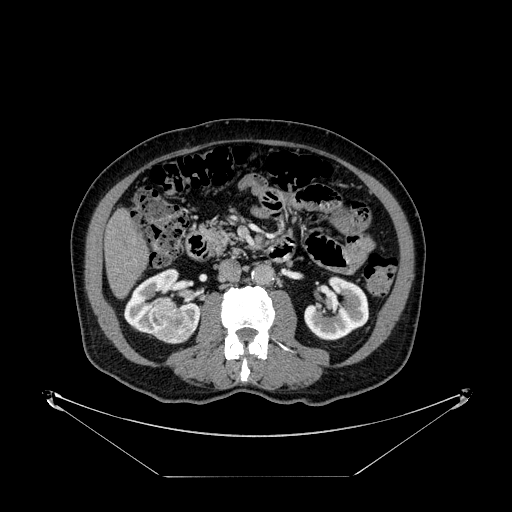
Picture 1: Axial slice of a contrast-enhanced CT, soft-tissue window (W 350, L 50), mean of 5 thin slices.
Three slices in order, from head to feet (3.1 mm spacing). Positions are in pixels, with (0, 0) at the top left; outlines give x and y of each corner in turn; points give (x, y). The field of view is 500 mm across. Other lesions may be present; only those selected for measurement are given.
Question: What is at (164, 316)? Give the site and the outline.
Answer: Mass in the right kidney, 4.9 × 3.6 cm, mean 115 HU; <outline>167 297 171 298 176 307 185 313 189 319 192 325 192 329 190 335 186 339 180 342 174 343 161 340 155 336 153 328 149 319 149 313 154 301 159 298</outline>.
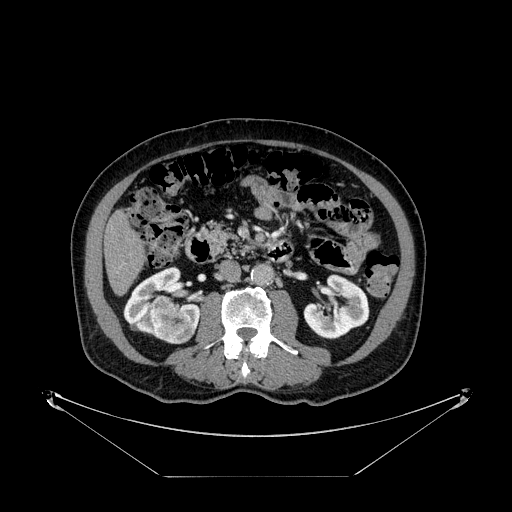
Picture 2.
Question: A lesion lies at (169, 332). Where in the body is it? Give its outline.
Answer: Mass in the right kidney, 5.1 cm in long axis, mean 105 HU; <outline>161 296 168 297 175 307 190 318 193 322 194 328 189 339 183 342 174 343 165 341 155 335 151 319 151 307 156 298</outline>.
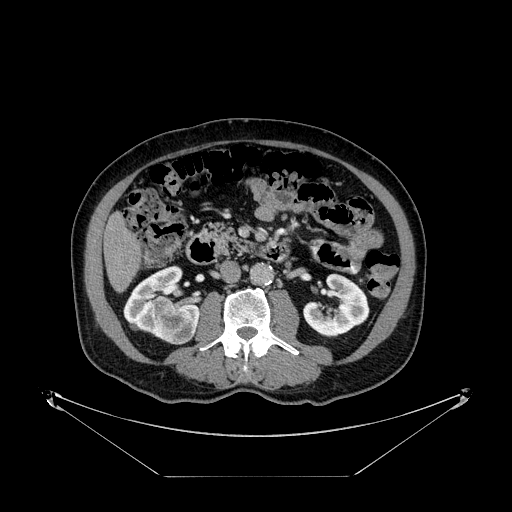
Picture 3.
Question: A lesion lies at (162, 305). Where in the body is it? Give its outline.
Answer: Mass in the right kidney, 5.2 × 3.9 cm, averaging 90 HU; <outline>160 296 166 298 190 314 194 321 193 334 189 340 181 343 173 343 155 334 152 313 152 303 156 297</outline>.
Pathology of the mass in the right kidney: clear cell renal cell carcinoma.